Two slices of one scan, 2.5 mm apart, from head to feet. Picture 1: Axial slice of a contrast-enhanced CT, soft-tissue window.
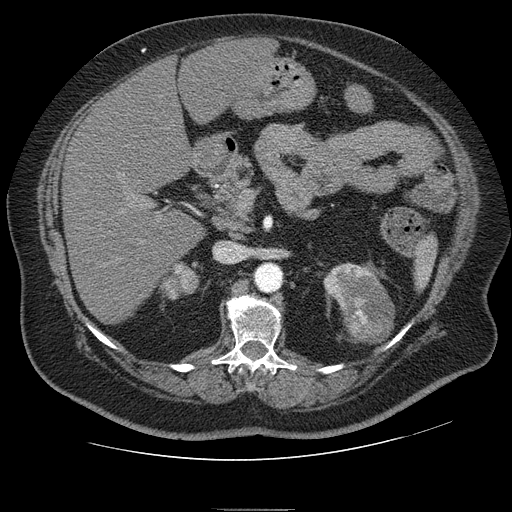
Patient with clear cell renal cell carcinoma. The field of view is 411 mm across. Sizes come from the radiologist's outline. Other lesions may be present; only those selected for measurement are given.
Edge of the right renal mass: 2.9 cm in long axis. Mass in the left kidney: 6.2 cm in long axis.
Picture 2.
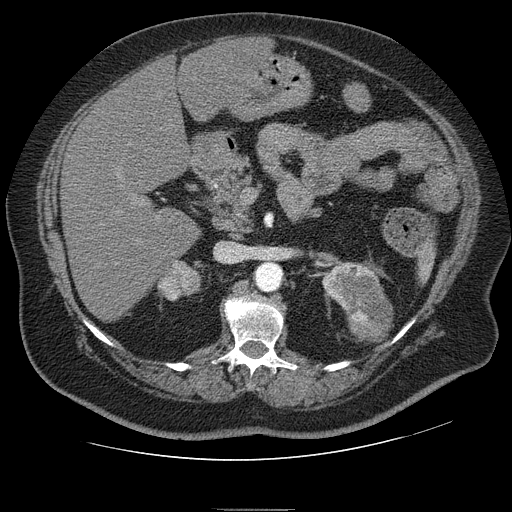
A right renal mass is seen (3.6 × 3.0 cm). The picture shows a mass in the left kidney, 5.8 cm in long axis.